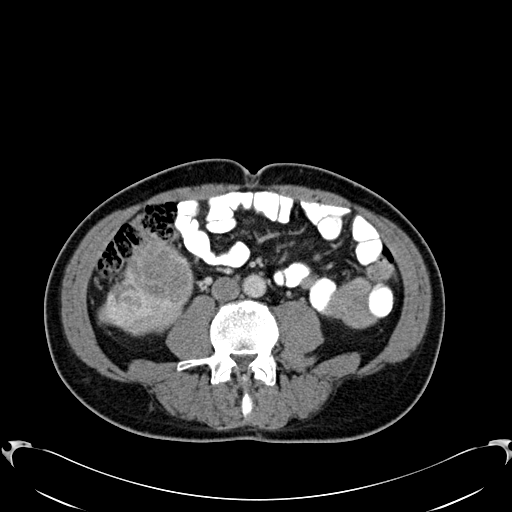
Picture 1: CT, axial slice, soft-tissue window (W 350, L 50).
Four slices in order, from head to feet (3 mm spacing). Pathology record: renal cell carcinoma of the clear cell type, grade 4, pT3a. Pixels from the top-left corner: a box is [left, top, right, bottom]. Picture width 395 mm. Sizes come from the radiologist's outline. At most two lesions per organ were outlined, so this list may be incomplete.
- Outer part of the outlined region in the right kidney: box [98, 306, 116, 321]
- Right renal mass: 57 × 40 mm, mean 65 HU; box [132, 240, 192, 305]
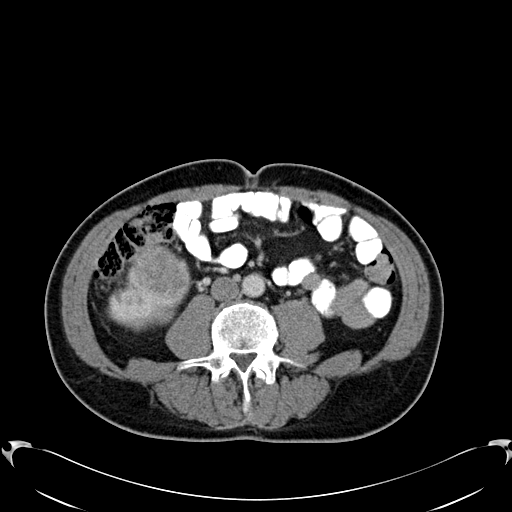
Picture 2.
- Outer part of the right renal mass: 50 × 36 mm; box [134, 246, 187, 302]
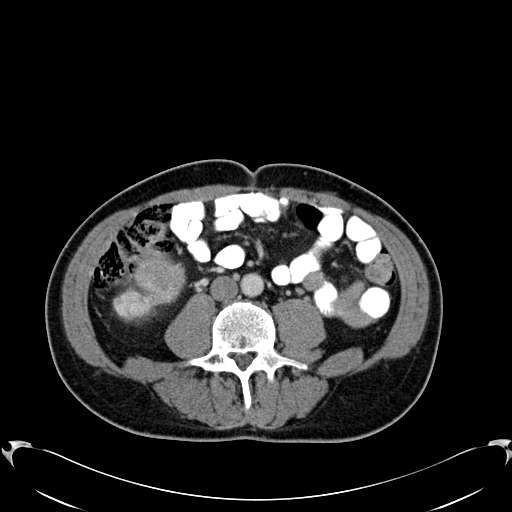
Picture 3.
- Edge of the right renal mass: 40 × 31 mm; box [136, 256, 181, 302]
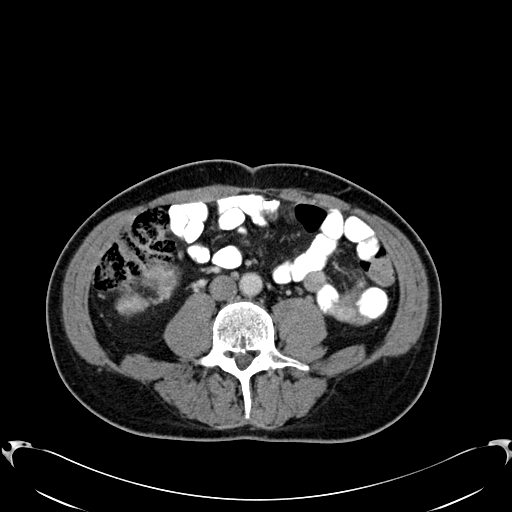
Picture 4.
- Edge of the right renal mass: 26 × 20 mm; box [147, 265, 175, 296]